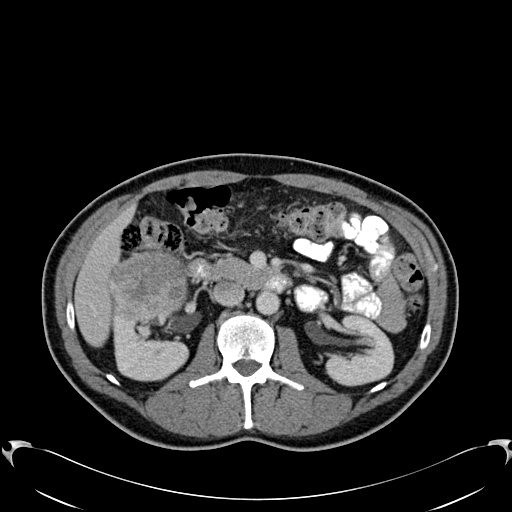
Picture 1: Axial slice of a CT, soft-tissue window (W 350, L 50). 395 mm wide.
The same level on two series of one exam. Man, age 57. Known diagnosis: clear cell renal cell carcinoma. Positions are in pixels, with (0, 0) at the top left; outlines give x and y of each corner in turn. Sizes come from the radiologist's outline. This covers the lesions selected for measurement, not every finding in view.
Measured lesion: A tumor in the right kidney is seen (66 × 54 mm, about 65 HU); <outline>148 250 167 252 176 256 184 265 188 276 188 293 181 307 168 314 136 322 127 321 114 314 108 303 107 289 109 278 119 262 134 253</outline>.
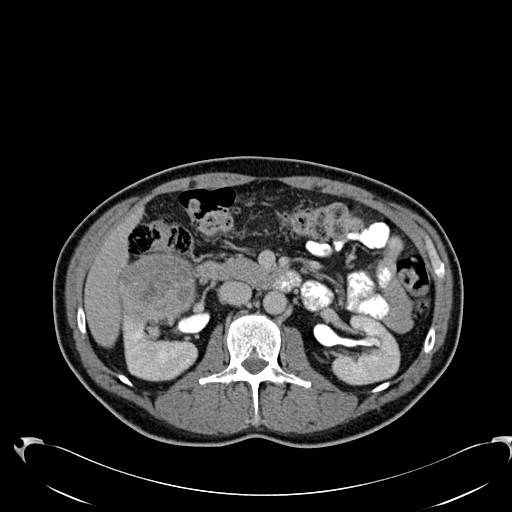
Picture 2: Axial slice of a contrast-enhanced CT (delayed phase), soft-tissue window (W 350, L 50), mean of 3 thin slices. 402 mm wide.
The picture shows a tumor in the right kidney, 61 × 54 mm, averaging 60 HU; <outline>154 254 174 255 184 259 189 265 194 280 194 297 191 306 174 318 157 321 129 314 122 302 119 284 122 272 128 265</outline>.
Mean attenuation of the tumor in the right kidney: 65 HU on picture 1 and 60 HU on picture 2 (delayed phase).